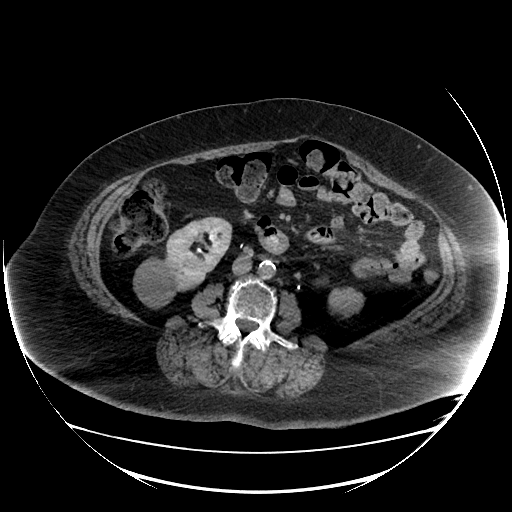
Picture 1: Axial slice of a contrast-enhanced CT, soft-tissue window (W 350, L 50).
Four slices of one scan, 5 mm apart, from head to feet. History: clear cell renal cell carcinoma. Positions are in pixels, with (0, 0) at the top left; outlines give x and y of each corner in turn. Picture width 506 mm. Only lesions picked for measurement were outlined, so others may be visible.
FINDINGS:
1. The picture shows a mass in the right kidney, 50 × 44 mm, averaging 20 HU; <outline>151 258 156 258 163 261 174 275 177 283 174 296 167 304 159 307 151 307 142 303 133 289 133 276 136 267 141 261</outline>.
2. Outer part of the tumor in the left kidney: 19 mm in long axis; <outline>324 275 328 278 329 285 324 288 314 287 311 285 312 279 316 276</outline>.
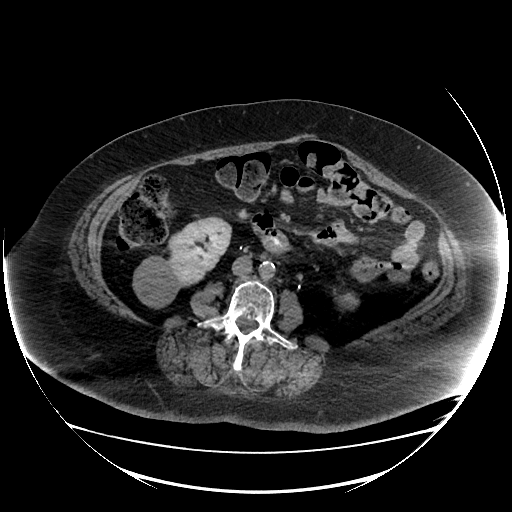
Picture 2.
FINDINGS: The picture shows a mass in the right kidney, 53 mm in long axis, mean 25 HU; <outline>154 255 163 257 172 265 180 283 174 299 158 308 141 302 133 289 133 276 137 265 147 257</outline>.
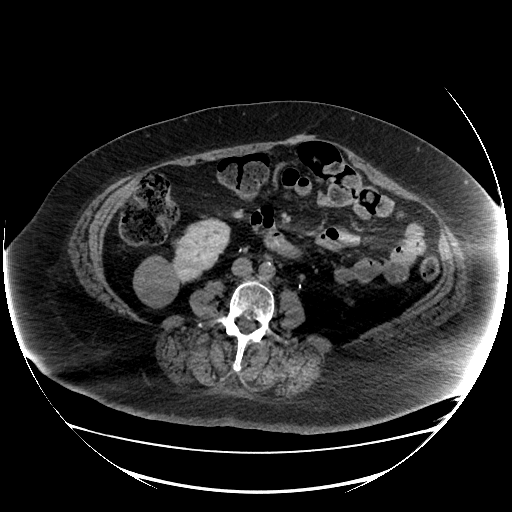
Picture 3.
FINDINGS: Mass in the right kidney: 53 × 46 mm, about 20 HU; <outline>154 254 165 258 173 265 179 282 174 298 167 305 159 307 148 305 139 299 133 286 134 272 146 257</outline>.
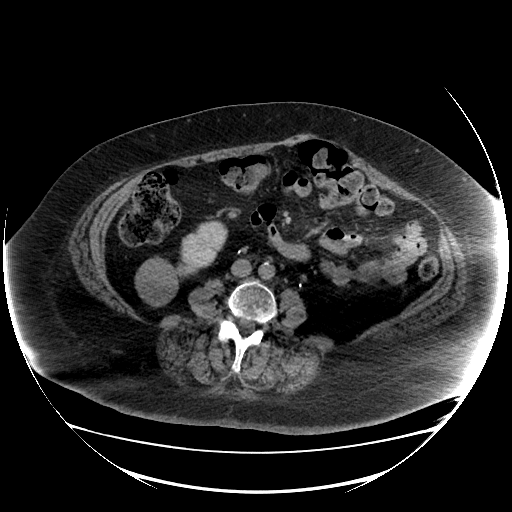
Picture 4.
FINDINGS: A mass in the right kidney is seen (50 mm in long axis, mean 20 HU); <outline>154 256 160 256 172 264 178 279 178 286 175 296 170 301 162 305 152 305 145 302 139 298 135 289 135 272 144 260</outline>.